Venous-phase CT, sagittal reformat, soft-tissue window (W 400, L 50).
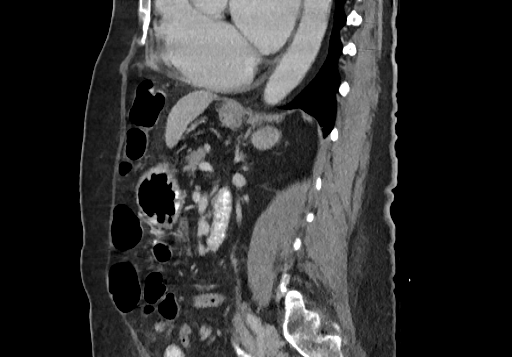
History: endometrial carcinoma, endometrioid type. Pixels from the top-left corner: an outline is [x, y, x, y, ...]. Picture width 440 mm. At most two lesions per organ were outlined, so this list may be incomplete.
FINDINGS: A left adrenal mass is seen (27 × 20 mm, mean 70 HU); outline [265, 126, 274, 127, 280, 131, 281, 135, 279, 141, 273, 147, 268, 149, 256, 148, 251, 141, 251, 135, 254, 130].